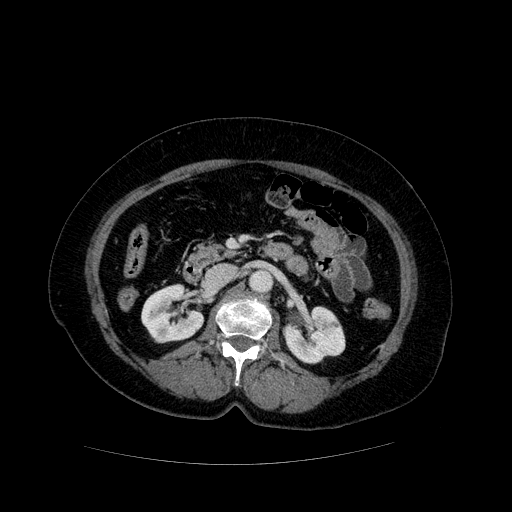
Picture 1: Axial slice of a venous-phase CT, soft-tissue window (W 400, L 90).
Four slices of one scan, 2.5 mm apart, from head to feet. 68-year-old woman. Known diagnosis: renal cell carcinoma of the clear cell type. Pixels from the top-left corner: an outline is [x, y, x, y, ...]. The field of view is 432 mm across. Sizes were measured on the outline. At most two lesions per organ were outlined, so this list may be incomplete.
FINDINGS: The picture shows the outer part of the right renal lesion, 16 × 12 mm; outline [164, 324, 167, 325, 166, 337, 162, 340, 155, 339, 153, 335, 155, 326].
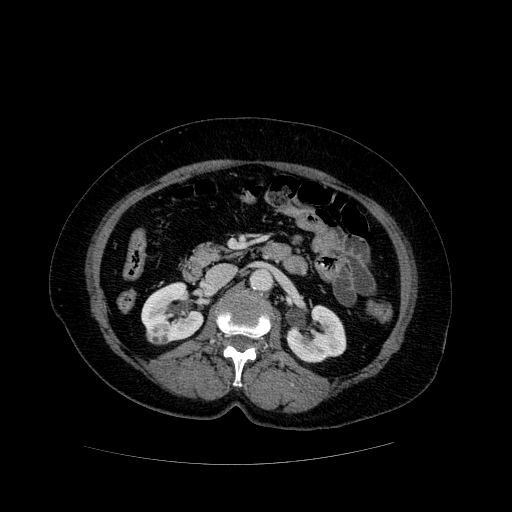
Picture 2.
FINDINGS: The picture shows a right renal lesion, 23 × 20 mm, mean 125 HU; outline [158, 322, 165, 322, 168, 323, 169, 327, 169, 338, 168, 342, 165, 343, 157, 344, 149, 341, 146, 333, 148, 328, 152, 324].
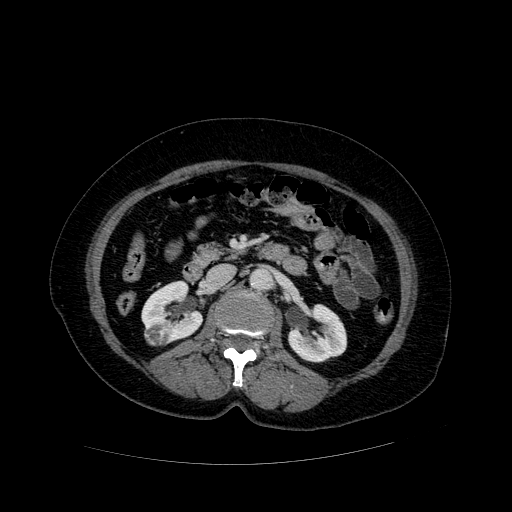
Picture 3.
FINDINGS: Right renal lesion: 25 × 22 mm, averaging 100 HU; outline [167, 321, 170, 324, 171, 329, 170, 338, 168, 343, 158, 345, 148, 343, 144, 335, 145, 329, 155, 322].
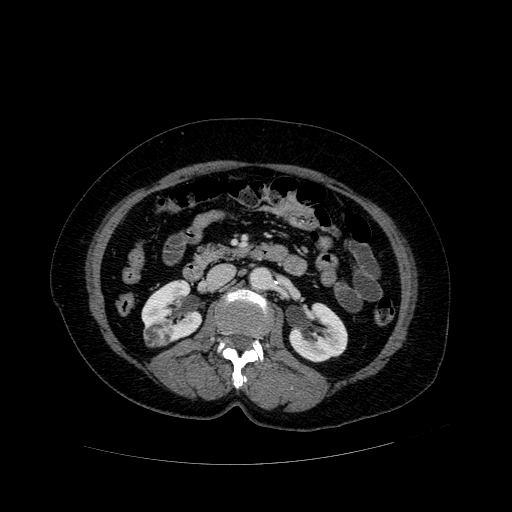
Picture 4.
FINDINGS: Right renal lesion: 28 × 22 mm, about 85 HU; outline [161, 320, 171, 322, 173, 333, 168, 343, 157, 346, 146, 345, 144, 337, 144, 330, 146, 326].